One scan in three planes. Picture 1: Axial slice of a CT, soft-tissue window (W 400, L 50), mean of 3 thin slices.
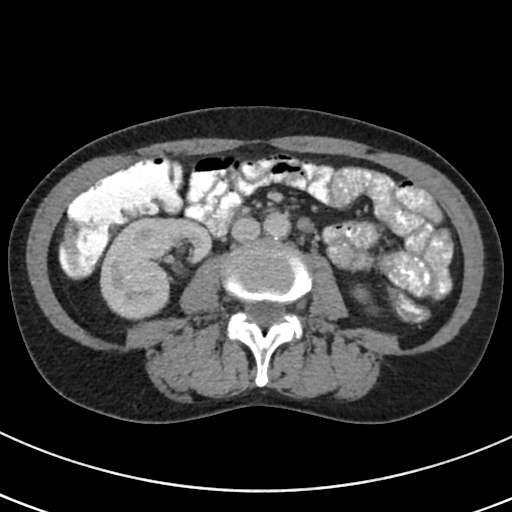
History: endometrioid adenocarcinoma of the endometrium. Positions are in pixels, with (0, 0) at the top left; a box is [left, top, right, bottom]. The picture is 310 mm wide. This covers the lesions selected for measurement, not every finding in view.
FINDINGS: A retroperitoneal lymph node is seen (11 × 9 mm, averaging 55 HU); box [297, 217, 313, 232].
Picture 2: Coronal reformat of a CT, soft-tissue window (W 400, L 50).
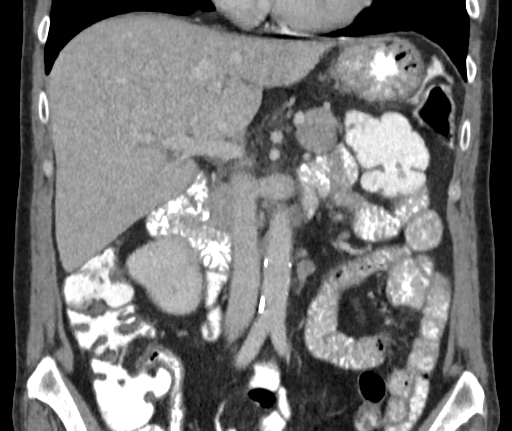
FINDINGS: Retroperitoneal lymph node: 11 mm in short axis, about 65 HU; box [297, 261, 315, 283].
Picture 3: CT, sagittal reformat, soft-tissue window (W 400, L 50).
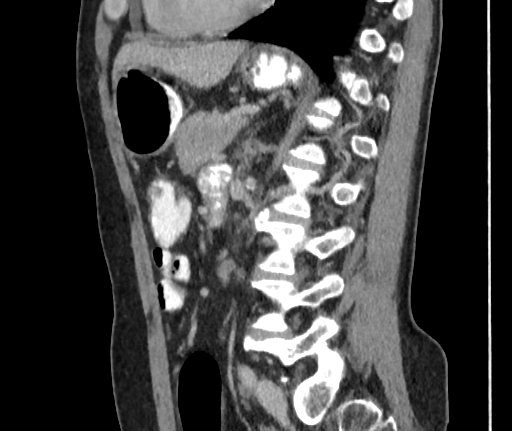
FINDINGS: A retroperitoneal lymph node is seen (15 × 9 mm, averaging 60 HU); box [217, 261, 235, 283].
Whole retroperitoneal lymph node: 12 × 11 mm across and 14 mm from top to bottom; volume about 0.8 mL.